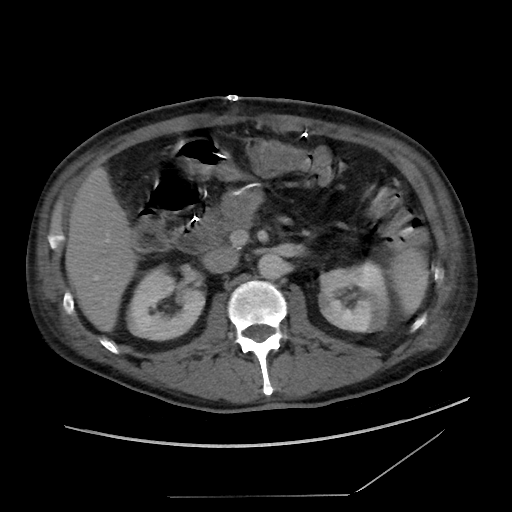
Picture 1: Contrast-enhanced CT, axial slice, soft-tissue window (W 450, L 110).
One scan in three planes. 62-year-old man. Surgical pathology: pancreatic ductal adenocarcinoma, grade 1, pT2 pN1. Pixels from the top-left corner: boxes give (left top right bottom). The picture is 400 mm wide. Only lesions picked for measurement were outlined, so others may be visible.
The picture shows a mass in the pancreas, 4.1 × 3.2 cm, averaging 70 HU; box (221 188 266 229).
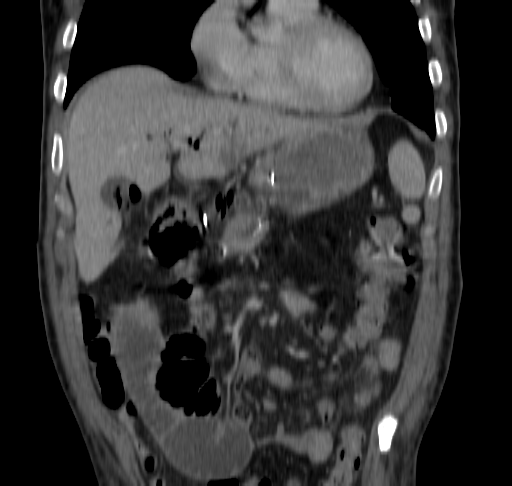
Picture 2: Contrast-enhanced CT, coronal reformat, soft-tissue window (W 450, L 110).
Hepatic mass: 3.4 × 2.2 cm, mean 65 HU; box (217 131 248 168). Mass in the pancreas: 4.4 × 2.9 cm, mean 70 HU; box (221 214 268 255).
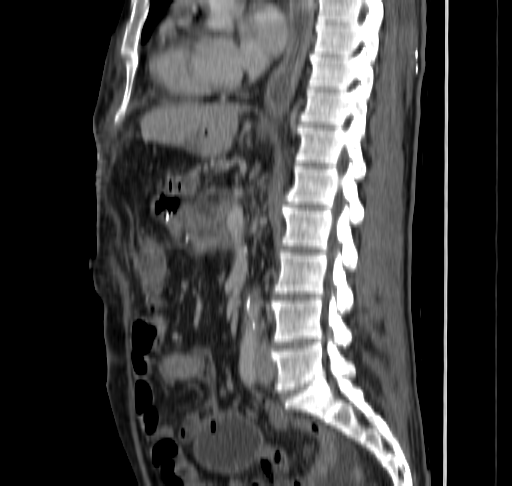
Picture 3: Contrast-enhanced CT, sagittal reformat, soft-tissue window (W 450, L 110).
A hepatic mass is seen (2.1 × 1.7 cm, about 60 HU); box (181 131 202 155). Mass in the pancreas: 4.0 × 3.8 cm, mean 60 HU; box (185 214 229 255).
Over the whole scan the mass in the pancreas measures 4.1 × 3.2 × 3.2 cm (long axis, short axis, height), about 20 mL.